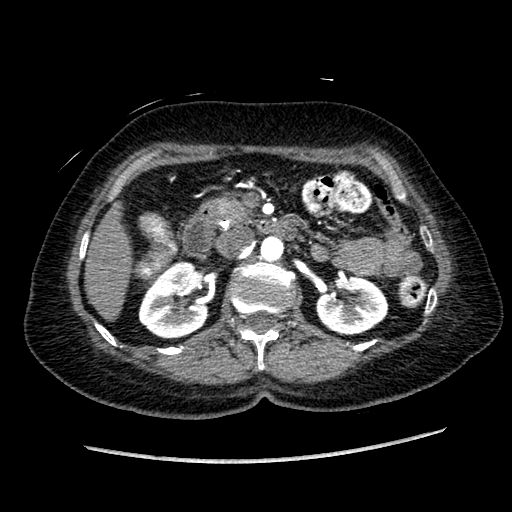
Picture 1: Axial slice of a contrast-enhanced CT, soft-tissue window (W 350, L 50).
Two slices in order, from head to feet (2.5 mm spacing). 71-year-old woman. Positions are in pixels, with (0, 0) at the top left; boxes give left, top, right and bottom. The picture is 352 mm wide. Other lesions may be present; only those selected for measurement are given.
Tumor in the head of the pancreas: 2.6 × 1.6 cm, averaging 90 HU; <box>215 197 249 223</box>.
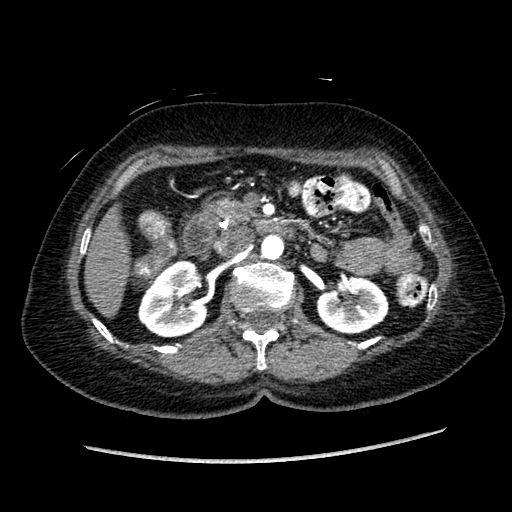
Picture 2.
A tumor in the head of the pancreas is seen (2.6 × 1.5 cm, about 85 HU); <box>215 199 250 222</box>.
The tumor in the head of the pancreas proved to be ductal adenocarcinoma of the pancreas.